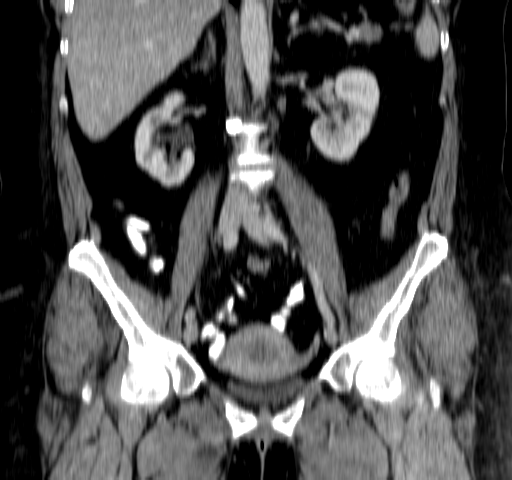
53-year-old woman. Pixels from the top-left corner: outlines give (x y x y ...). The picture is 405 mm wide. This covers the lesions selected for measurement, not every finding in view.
FINDINGS: Tumor in the uterus: 3.7 × 2.8 cm; outline (251 335 268 335 283 344 285 348 282 362 273 368 258 368 245 363 239 349 239 344).
IMPRESSION: Tissue diagnosis of the tumor in the uterus: endometrial carcinoma, endometrioid type.
Contrast-enhanced CT, coronal reformat, soft-tissue window.